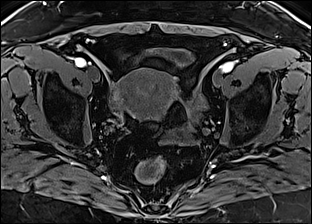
Picture 1: Fat-suppressed T1-weighted MRI, axial slice.
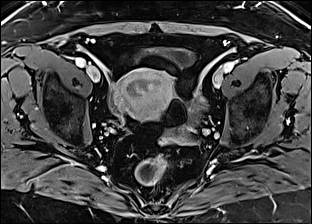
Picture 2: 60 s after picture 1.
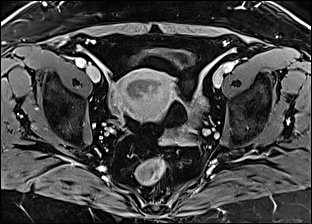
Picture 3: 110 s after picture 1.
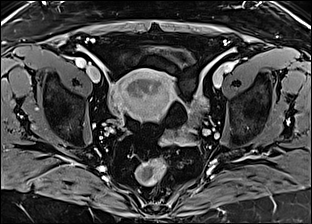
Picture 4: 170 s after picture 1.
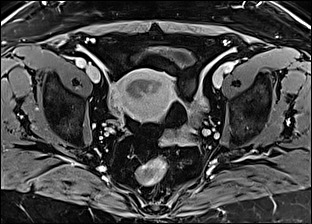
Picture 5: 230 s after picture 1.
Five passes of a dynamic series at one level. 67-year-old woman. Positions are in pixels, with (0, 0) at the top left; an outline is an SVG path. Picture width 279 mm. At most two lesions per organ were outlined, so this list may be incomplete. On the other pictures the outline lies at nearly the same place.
- Tumor-bearing uterus: 5.4 cm in long axis; outline M146 69L163 73L170 78L174 88L173 96L162 117L156 120L138 119L119 105L114 89L115 83L125 74Z
Compared with picture 1, the tumor-bearing uterus has a signal of 1.8× on picture 2, 1.9× on picture 3, 1.9× on picture 4 and 1.9× on picture 5.
The tumor in the uterus proved to be endometrial carcinoma, endometrioid type.